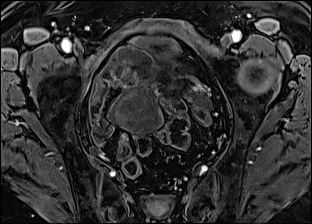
Picture 1: Oblique axial slice of a post-contrast fat-suppressed T1-weighted MRI.
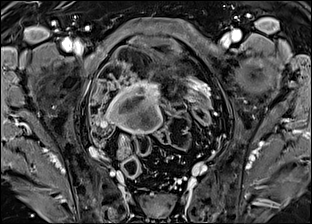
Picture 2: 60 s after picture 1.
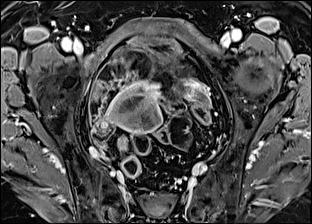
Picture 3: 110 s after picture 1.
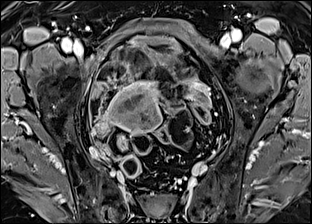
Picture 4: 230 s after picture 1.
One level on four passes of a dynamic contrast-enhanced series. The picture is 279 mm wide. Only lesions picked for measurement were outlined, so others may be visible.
- Uterus with the tumor inside it: 55 × 45 mm
Signal of the uterus with the tumor inside it, relative to picture 1: 2.2× on picture 2, 2.2× on picture 3 and 2.2× on picture 4.
The tumor in the uterus proved to be endometrioid adenocarcinoma of the endometrium.